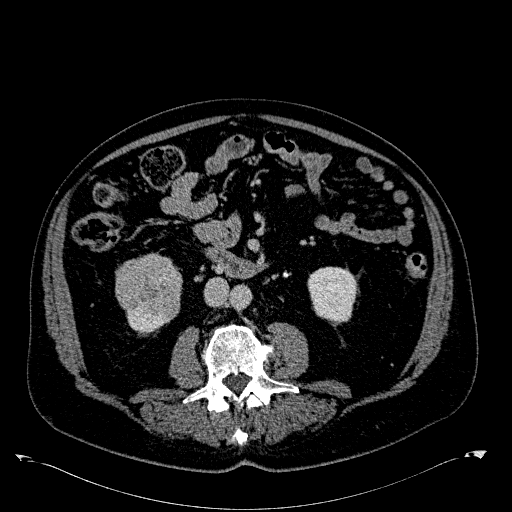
Picture 1: Delayed-phase CT, axial slice, soft-tissue window (W 300, L 70).
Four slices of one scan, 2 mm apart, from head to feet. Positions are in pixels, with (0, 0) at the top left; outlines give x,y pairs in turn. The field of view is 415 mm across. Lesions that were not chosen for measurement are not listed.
FINDINGS: The picture shows a mass in the right kidney, 61 × 52 mm, mean 90 HU; outline (145,254,156,254,169,259,182,278,177,314,169,318,160,318,124,308,116,294,116,269,123,263).
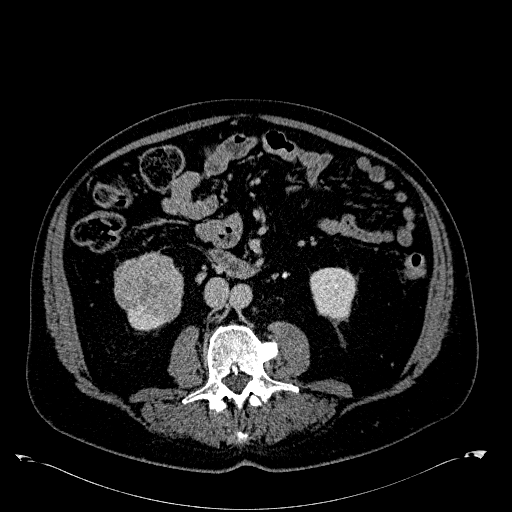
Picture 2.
FINDINGS: A mass in the right kidney is seen (62 mm in long axis, averaging 90 HU); outline (150,252,169,256,183,282,177,316,163,319,120,305,115,295,114,279,116,269,121,263).
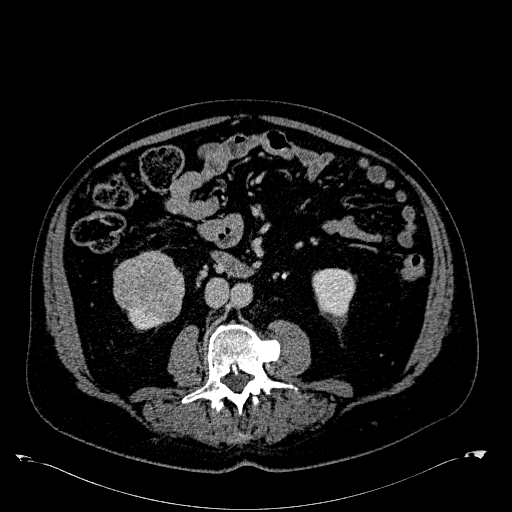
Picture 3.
FINDINGS: The picture shows a mass in the right kidney, 64 × 55 mm, averaging 90 HU; outline (148,251,160,251,170,256,184,284,178,316,171,320,161,319,120,306,113,287,114,273,120,263).
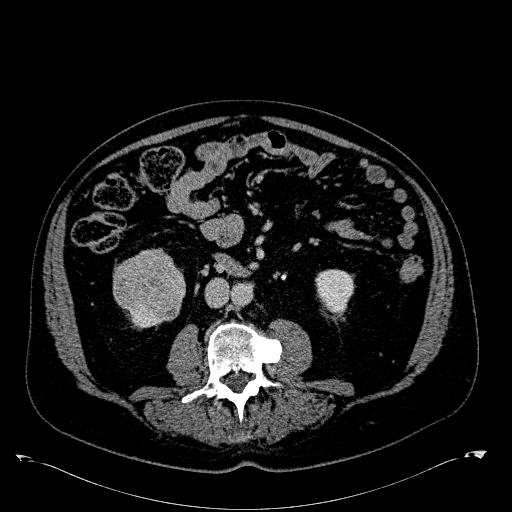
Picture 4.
FINDINGS: The picture shows a mass in the right kidney, 64 × 57 mm, about 90 HU; outline (162,249,172,258,184,281,184,295,178,314,169,320,161,320,119,305,112,288,113,273,117,265,143,250).
IMPRESSION: Pathology of the mass in the right kidney: renal cell carcinoma of the clear cell type.